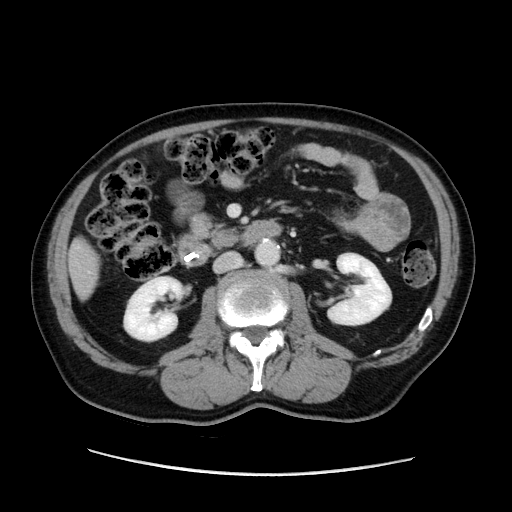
Picture 1: Axial slice of a contrast-enhanced CT, soft-tissue window.
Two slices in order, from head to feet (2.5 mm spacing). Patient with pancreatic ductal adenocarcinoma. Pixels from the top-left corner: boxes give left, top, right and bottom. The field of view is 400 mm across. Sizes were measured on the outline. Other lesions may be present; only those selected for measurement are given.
- Pancreatic head mass: 2.2 cm in long axis; <box>190 213 211 239</box>
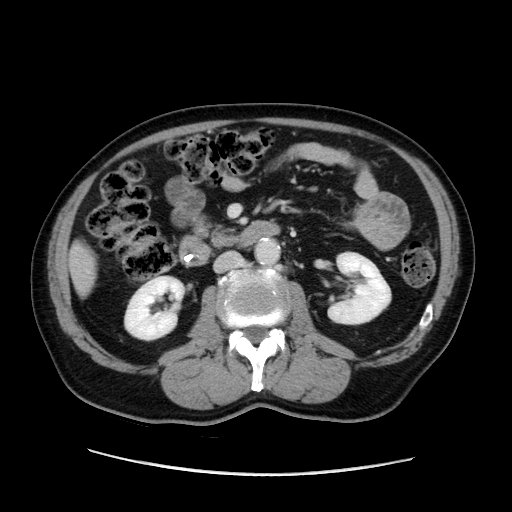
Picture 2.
- Pancreatic head mass: 1.9 × 1.2 cm; <box>194 215 210 238</box>